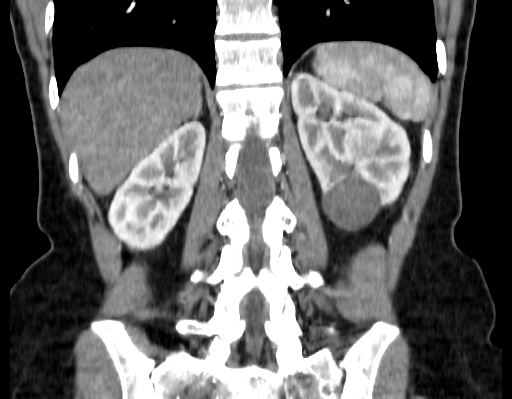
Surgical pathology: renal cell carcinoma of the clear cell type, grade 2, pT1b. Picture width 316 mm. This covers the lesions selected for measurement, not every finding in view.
- Left renal mass: 37 mm in long axis
Contrast-enhanced CT, coronal reformat, soft-tissue window (W 350, L 50).